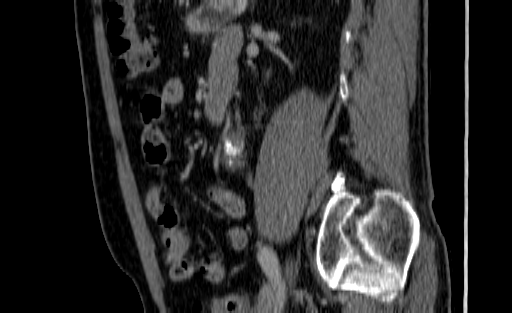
CT, sagittal reformat, soft-tissue window (W 450, L 110).
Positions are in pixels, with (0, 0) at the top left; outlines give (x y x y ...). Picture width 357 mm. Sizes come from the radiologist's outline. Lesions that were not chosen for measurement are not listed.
A part of the outlined region in the pancreas at the edge of the picture is seen; outline (203 0 232 0 230 13 225 19 219 20 222 25 218 30 190 33 184 27 184 21).